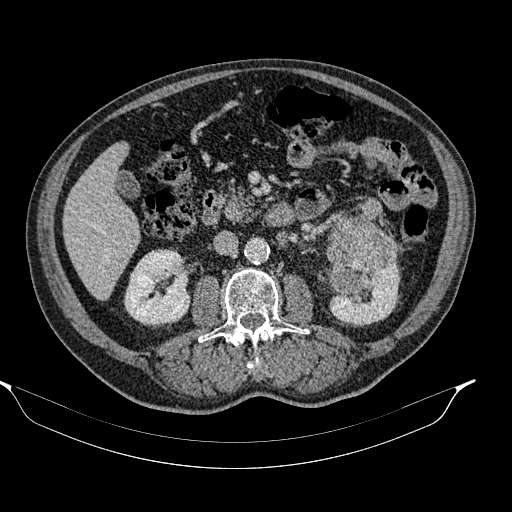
Axial slice of a contrast-enhanced CT (venous phase), soft-tissue window.
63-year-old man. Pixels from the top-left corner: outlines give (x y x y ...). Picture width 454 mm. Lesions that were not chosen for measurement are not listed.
- Outer part of the retroperitoneal lymph node: 1.0 cm in short axis; outline (280 231 285 231 287 236 287 241 283 245 278 242 276 236 277 233)
- Mass in the left kidney: 8.9 × 6.3 cm; outline (374 198 381 204 382 209 372 223 395 243 396 256 382 269 369 273 361 272 361 287 357 291 341 292 330 281 334 265 327 254 330 231 342 217 360 215 365 200)
Tissue diagnosis of the mass in the left kidney: clear cell renal cell carcinoma.